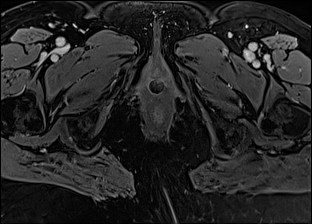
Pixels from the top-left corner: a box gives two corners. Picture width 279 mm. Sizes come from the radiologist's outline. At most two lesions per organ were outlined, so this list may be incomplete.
The picture shows the outer part of the right inguinal lymph node, 6 × 4 mm; box x1=48 y1=23 x2=54 y2=27.
Axial slice of a post-contrast fat-suppressed T1-weighted MRI.